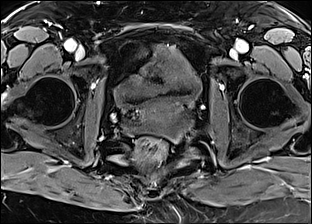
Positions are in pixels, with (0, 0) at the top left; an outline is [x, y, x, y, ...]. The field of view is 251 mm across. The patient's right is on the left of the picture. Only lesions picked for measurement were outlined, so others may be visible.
[{"finding": "edge of the uterus", "details": "2.6 cm in long axis", "outline": "[159, 101, 168, 101, 173, 103, 176, 108, 176, 116, 174, 121, 168, 126, 162, 126, 148, 121, 145, 116, 145, 111, 149, 104]"}]
Post-contrast fat-suppressed T1-weighted MRI, axial slice.